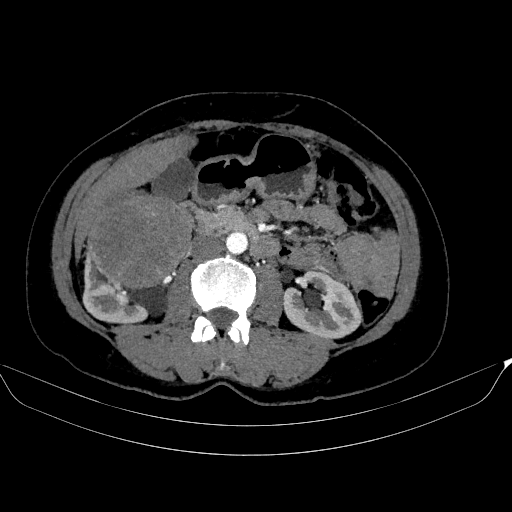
Picture 1: Contrast-enhanced CT (arterial phase), axial slice, soft-tissue window (W 300, L 70).
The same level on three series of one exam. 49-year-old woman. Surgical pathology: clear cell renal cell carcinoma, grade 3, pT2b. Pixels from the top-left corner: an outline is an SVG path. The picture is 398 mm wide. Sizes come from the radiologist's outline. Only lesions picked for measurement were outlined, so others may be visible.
Selected for measurement: Mass in the right kidney: 83 × 77 mm, averaging 50 HU; outline M124 189L146 191L177 204L187 212L190 223L189 240L179 261L163 278L146 286L133 287L118 282L102 269L88 250V233L95 213L110 196Z.
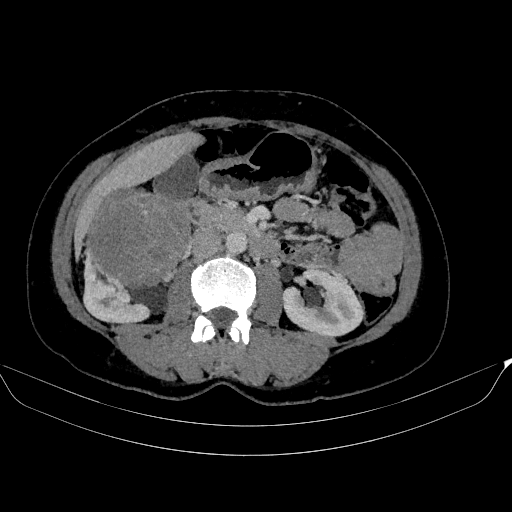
Picture 2: Venous-phase CT, axial slice, soft-tissue window (W 300, L 70).
The picture shows a mass in the right kidney, 83 mm in long axis, mean 55 HU; outline M136 188L167 197L178 203L186 212L190 227L186 247L174 267L157 282L143 285L124 282L103 273L90 257L87 235L91 216L99 200L116 189Z.
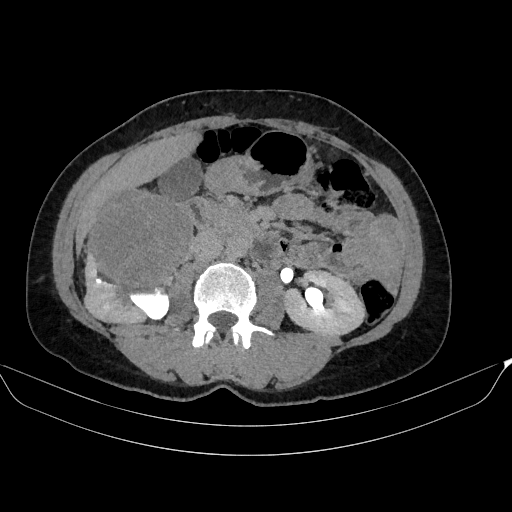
Picture 3: Contrast-enhanced CT (delayed phase), axial slice, soft-tissue window (W 350, L 50).
The picture shows a mass in the right kidney, 85 mm in long axis, averaging 45 HU; outline M138 189L171 200L184 207L193 220L192 237L182 261L166 279L156 284L137 286L112 278L98 269L90 253L88 237L94 214L101 201L117 190Z.
The mass in the right kidney measures 50 HU on picture 1 (arterial phase), 55 HU on picture 2 (venous phase) and 45 HU on picture 3 (delayed phase).